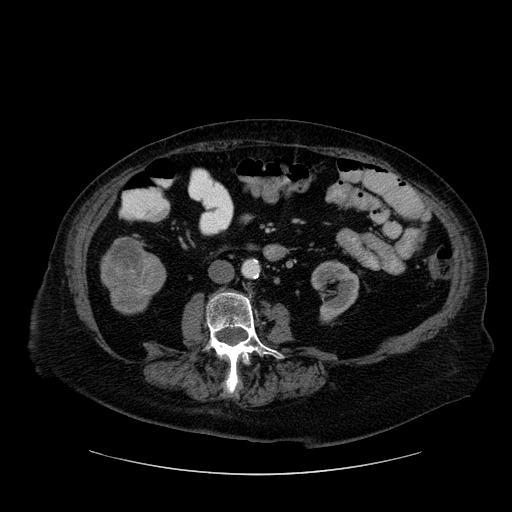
Picture 1: Contrast-enhanced CT, axial slice, soft-tissue window (W 450, L 110).
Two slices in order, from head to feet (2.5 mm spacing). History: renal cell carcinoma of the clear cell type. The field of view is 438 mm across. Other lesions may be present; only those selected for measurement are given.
FINDINGS: Mass in the right kidney: 5.7 × 5.1 cm, mean 80 HU.
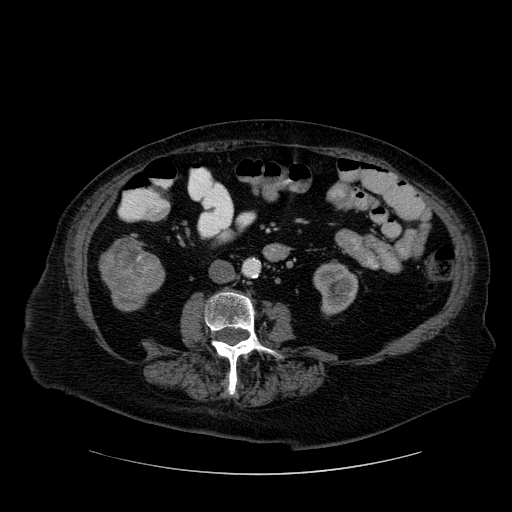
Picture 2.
FINDINGS: The picture shows a mass in the right kidney, 6.0 cm in long axis, mean 80 HU.